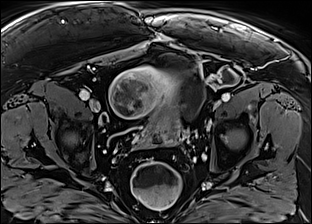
Axial slice of a post-contrast fat-suppressed T1-weighted MRI.
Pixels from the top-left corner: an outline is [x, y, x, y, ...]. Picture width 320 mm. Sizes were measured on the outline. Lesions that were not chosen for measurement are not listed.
A pelvic lymph node is seen (11 mm in short axis); outline [104, 111, 108, 117, 108, 122, 100, 127, 97, 120, 101, 112]. The picture shows the uterus with the tumor inside it, 100 mm in long axis; outline [143, 65, 182, 71, 185, 77, 177, 100, 179, 136, 177, 142, 169, 147, 128, 152, 137, 140, 149, 114, 131, 119, 116, 115, 108, 101, 111, 81, 121, 72].
Tissue diagnosis of the tumor in the uterus: endometrioid endometrial carcinoma.